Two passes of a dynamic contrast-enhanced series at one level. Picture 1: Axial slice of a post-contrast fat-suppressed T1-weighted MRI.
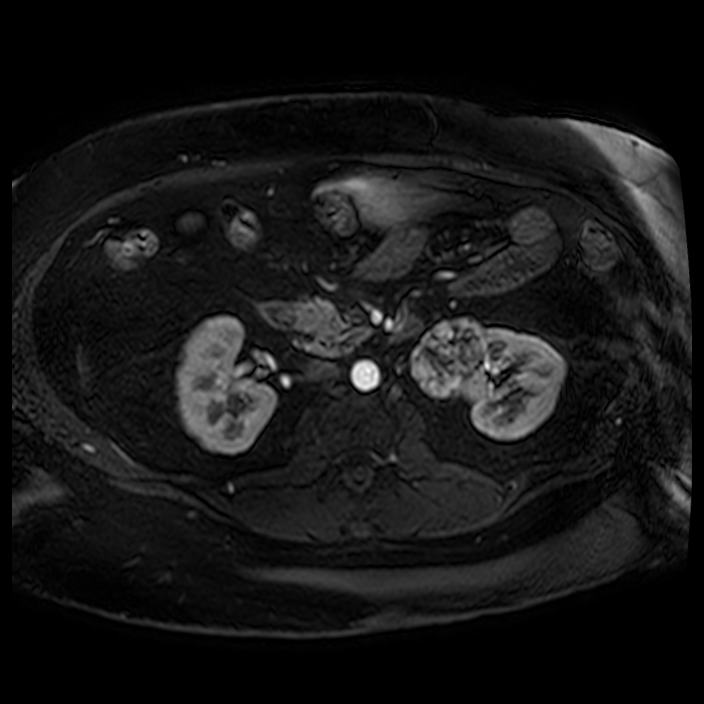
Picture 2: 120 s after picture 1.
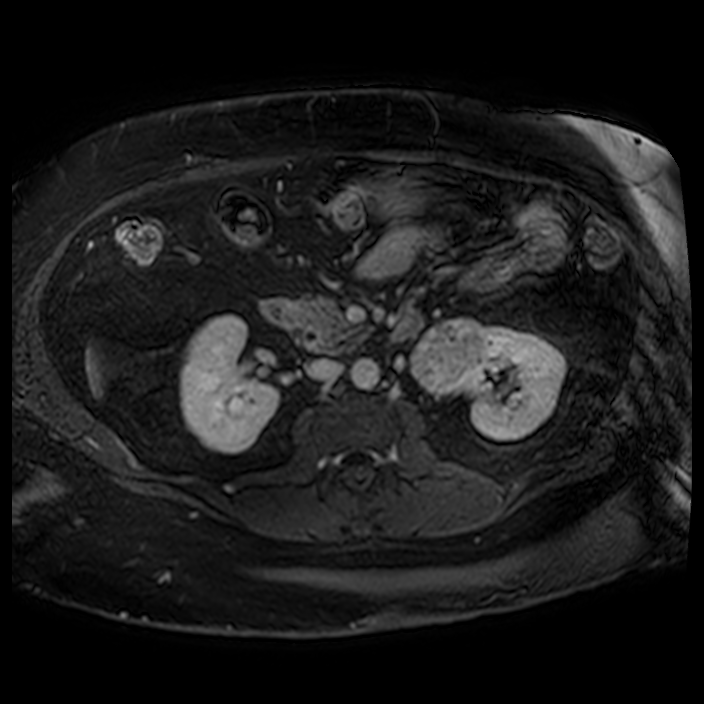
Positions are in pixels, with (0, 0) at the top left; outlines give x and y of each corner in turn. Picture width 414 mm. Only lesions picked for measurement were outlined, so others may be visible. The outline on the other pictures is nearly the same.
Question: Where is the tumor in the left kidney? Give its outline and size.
Answer: <outline>454 318 475 320 485 337 486 349 482 364 472 379 449 392 435 392 422 386 413 376 410 365 416 344 424 332 440 322</outline>, 50 × 39 mm.
Compared with picture 1, the tumor in the left kidney has a signal of 1.2× on picture 2.
Tissue diagnosis of the tumor in the left kidney: clear cell RCC.